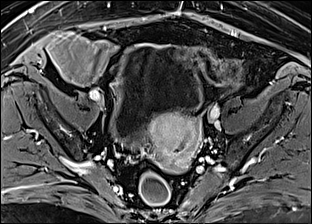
Picture 1: Post-contrast fat-suppressed T1-weighted MRI, axial slice.
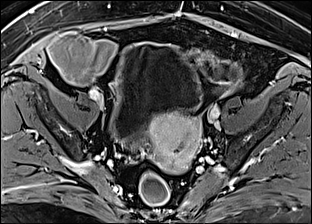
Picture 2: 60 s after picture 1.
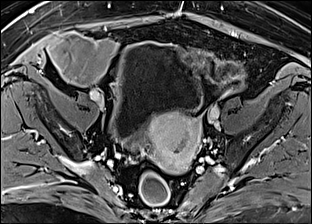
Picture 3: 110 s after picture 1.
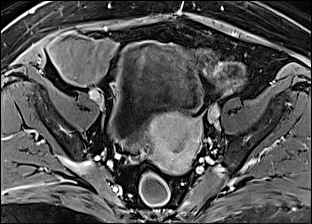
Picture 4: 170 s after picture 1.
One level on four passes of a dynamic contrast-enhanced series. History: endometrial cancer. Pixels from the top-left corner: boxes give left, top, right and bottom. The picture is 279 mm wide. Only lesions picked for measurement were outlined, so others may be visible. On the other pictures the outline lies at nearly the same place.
Uterus with the tumor inside it: 50 × 43 mm; <box>149 112 198 165</box>.